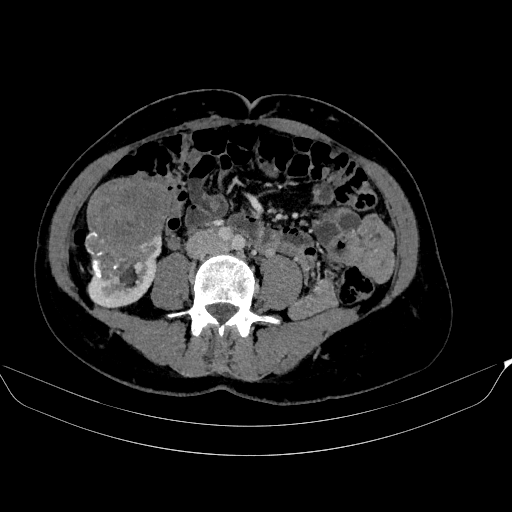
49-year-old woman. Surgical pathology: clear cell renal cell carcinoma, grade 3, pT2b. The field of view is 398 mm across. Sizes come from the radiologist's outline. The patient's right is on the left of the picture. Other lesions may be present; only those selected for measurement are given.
A right renal lesion is seen (38 × 25 mm). Tumor in the right kidney: 68 × 54 mm.
Axial slice of a venous-phase CT, soft-tissue window.